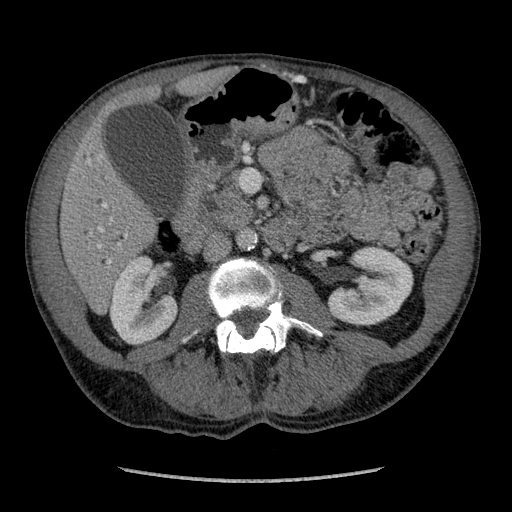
Picture 1: Axial slice of a venous-phase CT, soft-tissue window (W 450, L 110).
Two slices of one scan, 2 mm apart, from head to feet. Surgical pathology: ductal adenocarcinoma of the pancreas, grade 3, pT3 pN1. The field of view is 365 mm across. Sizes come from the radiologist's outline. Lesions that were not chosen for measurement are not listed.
The picture shows a pancreatic head mass, 32 × 26 mm.
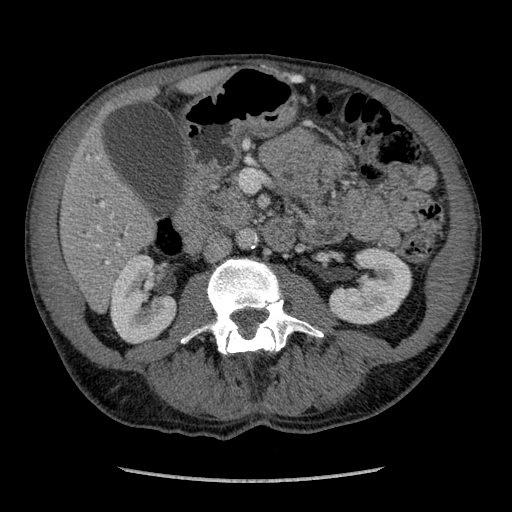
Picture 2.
Pancreatic head mass: 35 × 24 mm.